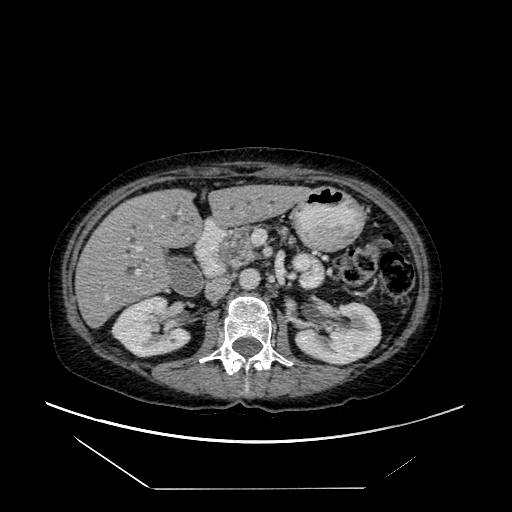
Picture 1: Venous-phase CT, axial slice, soft-tissue window (W 360, L 60).
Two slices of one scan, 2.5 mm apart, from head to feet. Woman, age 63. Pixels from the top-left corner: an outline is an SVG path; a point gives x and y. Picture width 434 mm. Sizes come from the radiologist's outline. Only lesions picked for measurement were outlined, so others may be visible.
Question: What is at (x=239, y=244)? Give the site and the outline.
Answer: Mass in the pancreas, 35 × 31 mm; outline M239 228H244L248 231V240L254 249L255 255L251 262L239 268L232 266L224 259L221 254L220 245L222 240L226 239L231 232Z.
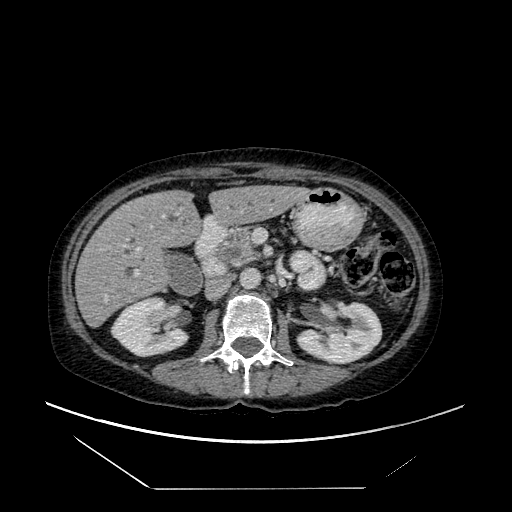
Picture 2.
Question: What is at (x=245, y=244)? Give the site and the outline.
Answer: Mass in the pancreas, 35 × 34 mm; outline M237 228H245L250 234V240L257 251L259 258L242 265L234 266L230 262L222 259L219 253V249L224 238L233 230Z.